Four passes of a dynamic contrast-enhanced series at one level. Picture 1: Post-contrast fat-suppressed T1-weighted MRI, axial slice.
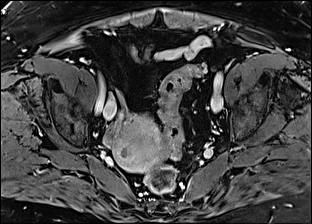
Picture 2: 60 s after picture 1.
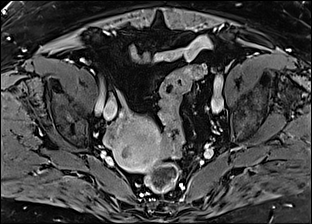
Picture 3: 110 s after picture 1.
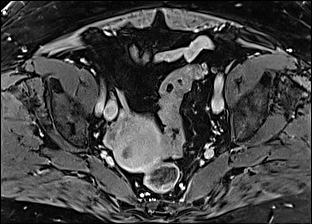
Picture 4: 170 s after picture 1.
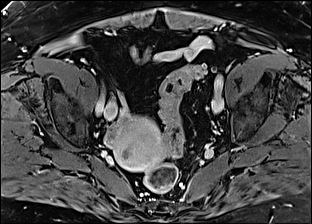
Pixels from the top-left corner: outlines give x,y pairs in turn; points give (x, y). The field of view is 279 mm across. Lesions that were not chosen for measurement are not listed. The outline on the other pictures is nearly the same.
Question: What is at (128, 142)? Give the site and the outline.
Answer: Uterus with the tumor inside it, 52 × 47 mm; outline (132,116,143,116,158,127,166,150,163,157,156,164,134,172,119,166,114,157,114,143,119,129,126,119).
Tissue diagnosis of the tumor in the uterus: endometrioid adenocarcinoma of the endometrium.